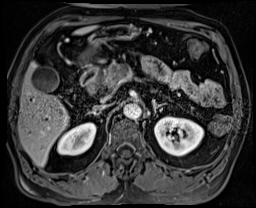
Post-contrast fat-suppressed T1-weighted MRI, axial slice.
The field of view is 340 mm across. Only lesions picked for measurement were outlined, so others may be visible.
A mass in the head of the pancreas is seen (25 × 23 mm).
The mass in the head of the pancreas proved to be pancreatic ductal adenocarcinoma.